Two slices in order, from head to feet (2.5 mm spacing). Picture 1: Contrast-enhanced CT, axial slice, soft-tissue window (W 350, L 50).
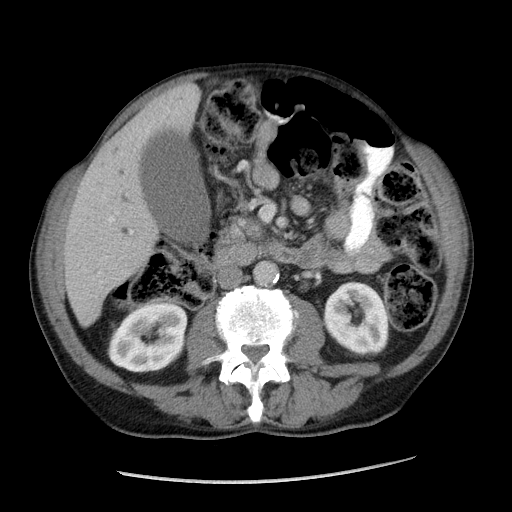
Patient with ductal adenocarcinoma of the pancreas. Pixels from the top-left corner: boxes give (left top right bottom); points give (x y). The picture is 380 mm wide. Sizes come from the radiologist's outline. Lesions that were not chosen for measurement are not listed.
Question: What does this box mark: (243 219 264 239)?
Answer: Tumor in the head of the pancreas, 18 × 14 mm, averaging 60 HU.
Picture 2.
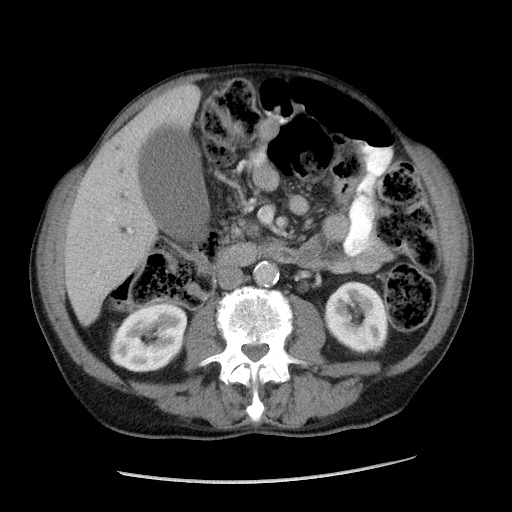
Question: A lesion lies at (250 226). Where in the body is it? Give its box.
Answer: Edge of the tumor in the head of the pancreas, 14 × 10 mm; box (244 224 261 237).